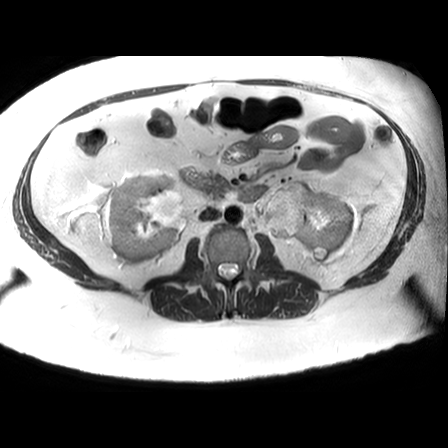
Picture 1: Axial slice of a T2-weighted MRI.
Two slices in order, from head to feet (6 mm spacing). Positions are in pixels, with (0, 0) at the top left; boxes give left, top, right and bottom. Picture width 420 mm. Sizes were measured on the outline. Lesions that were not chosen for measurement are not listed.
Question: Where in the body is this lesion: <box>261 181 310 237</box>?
Answer: Mass in the left kidney, 56 × 44 mm.
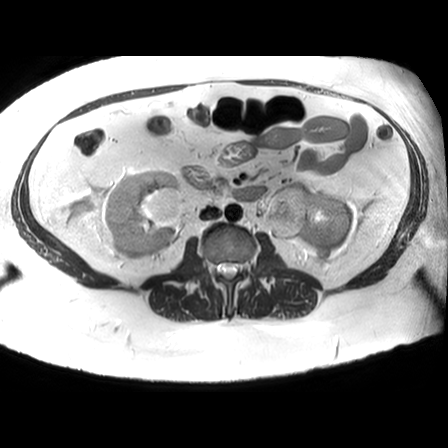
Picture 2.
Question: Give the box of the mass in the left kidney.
Answer: <box>265 185 308 237</box>, 53 × 40 mm.
The mass in the left kidney proved to be clear cell renal cell carcinoma.